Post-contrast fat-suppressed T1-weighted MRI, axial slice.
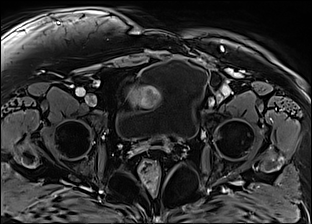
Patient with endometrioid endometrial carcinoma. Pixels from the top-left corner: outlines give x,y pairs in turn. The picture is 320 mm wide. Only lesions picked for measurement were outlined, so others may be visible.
- Outer part of the uterus: 39 mm in long axis; outline (135,83,141,85,151,85,160,92,161,100,159,104,154,108,142,108,137,106,133,108,131,107,125,97,125,90,127,86)